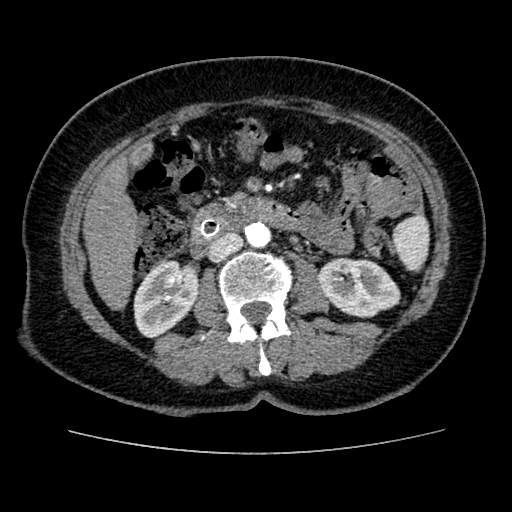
Picture 1: Contrast-enhanced CT (arterial phase), axial slice, soft-tissue window (W 350, L 50).
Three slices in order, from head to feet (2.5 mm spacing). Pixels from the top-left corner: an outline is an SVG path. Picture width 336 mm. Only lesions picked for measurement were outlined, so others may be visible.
Tumor in the head of the pancreas: 2.2 cm in long axis; outline M236 202L243 203L244 221L242 225L229 229L223 228L216 222L214 216V211L216 208L228 207Z.
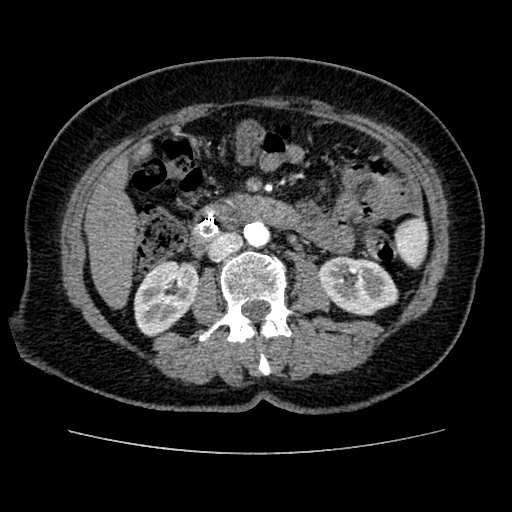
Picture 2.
A tumor in the head of the pancreas is seen (1.9 cm in long axis); outline M235 209L241 219L242 225L224 231L220 230L214 223V215L223 210Z.
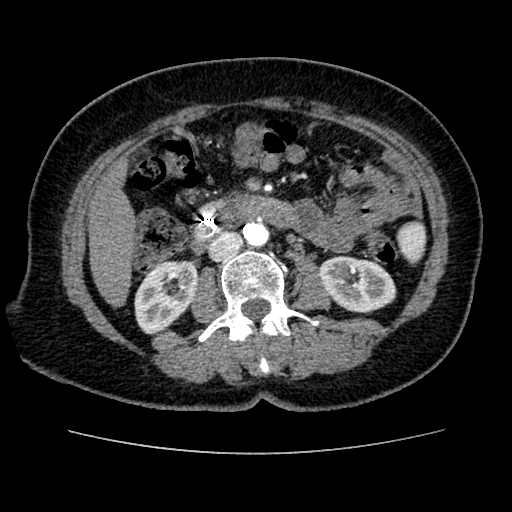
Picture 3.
A tumor in the head of the pancreas is seen (1.7 × 1.3 cm); outline M223 210H233L240 217L241 223L238 226L230 229H225L219 225L217 218L219 212Z.
Pathology of the tumor in the head of the pancreas: ductal adenocarcinoma of the pancreas.